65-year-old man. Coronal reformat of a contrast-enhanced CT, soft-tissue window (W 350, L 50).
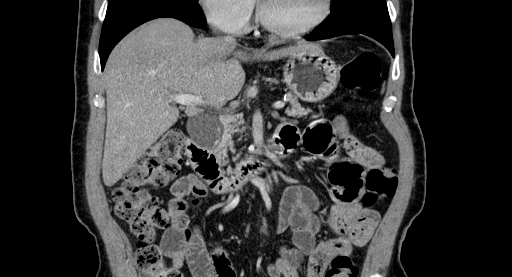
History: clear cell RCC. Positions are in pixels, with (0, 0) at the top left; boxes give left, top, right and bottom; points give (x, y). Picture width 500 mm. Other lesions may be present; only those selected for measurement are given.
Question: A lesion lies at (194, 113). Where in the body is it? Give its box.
Answer: Portal lymph node, 9 mm in short axis, averaging 80 HU; <box>184 106 203 115</box>.